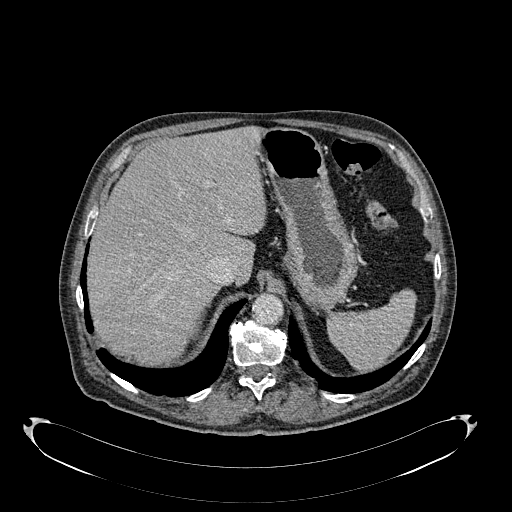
Picture 1: Venous-phase CT, axial slice, soft-tissue window (W 400, L 40).
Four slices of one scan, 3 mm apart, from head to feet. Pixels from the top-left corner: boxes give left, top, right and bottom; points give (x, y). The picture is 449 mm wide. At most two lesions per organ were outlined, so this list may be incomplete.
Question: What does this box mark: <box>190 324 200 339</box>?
Answer: Outer part of the tumor in the right kidney, 15 × 8 mm.
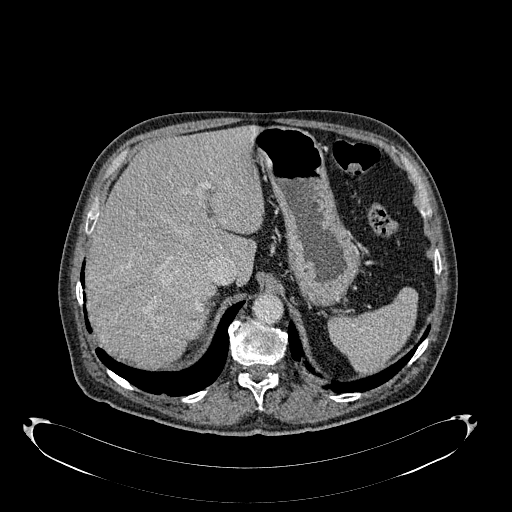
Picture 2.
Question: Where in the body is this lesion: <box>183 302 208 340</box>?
Answer: Outer part of the tumor in the right kidney, 35 mm in long axis.
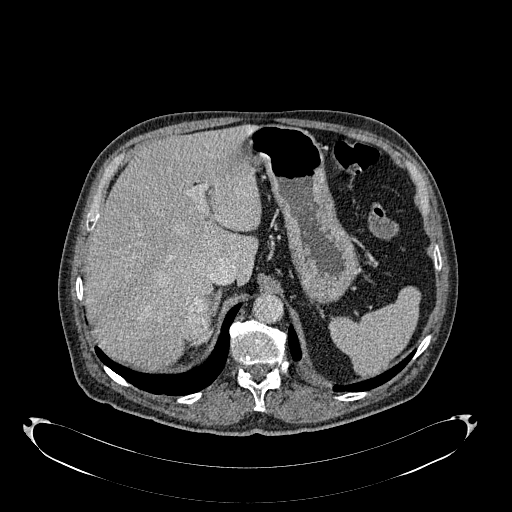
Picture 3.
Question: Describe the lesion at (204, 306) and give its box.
Answer: Outer part of the tumor in the right kidney, 45 × 26 mm; <box>182 294 210 343</box>.
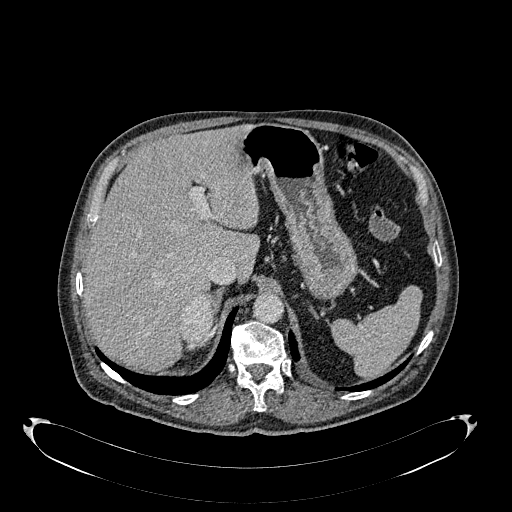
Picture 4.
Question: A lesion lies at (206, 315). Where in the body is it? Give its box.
Answer: Tumor in the right kidney, 48 mm in long axis, about 115 HU; <box>180 292 212 344</box>.
Tissue diagnosis of the tumor in the right kidney: renal cell carcinoma of the clear cell type.